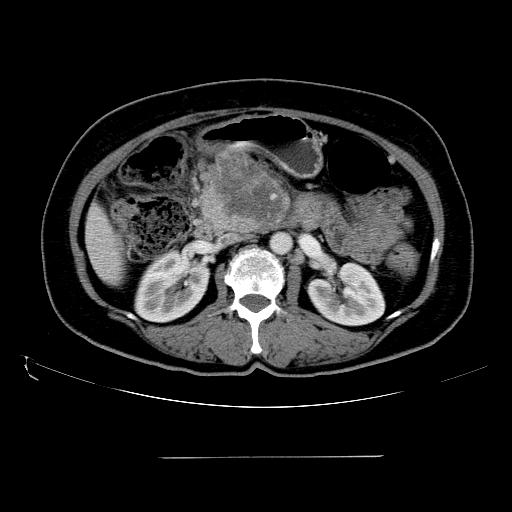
Picture 1: Contrast-enhanced CT, axial slice, soft-tissue window, mean of 3 thin slices.
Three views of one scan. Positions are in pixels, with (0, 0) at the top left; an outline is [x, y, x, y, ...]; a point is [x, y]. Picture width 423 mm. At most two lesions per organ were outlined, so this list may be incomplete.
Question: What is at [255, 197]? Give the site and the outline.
Answer: Pancreatic head mass, 77 × 66 mm; outline [222, 152, 250, 159, 276, 180, 289, 202, 280, 223, 268, 229, 251, 232, 217, 230, 208, 226, 203, 217, 201, 201, 216, 154].
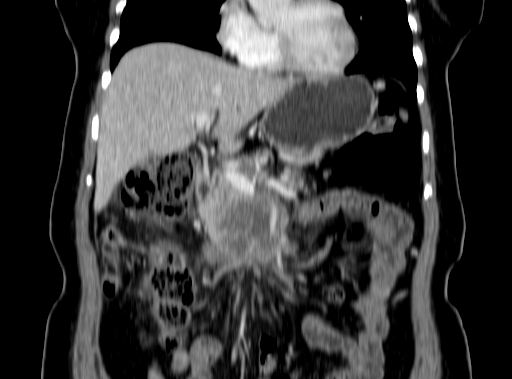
Picture 2: Contrast-enhanced CT, coronal reformat, soft-tissue window.
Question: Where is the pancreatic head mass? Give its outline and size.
Answer: Outline [219, 180, 231, 182, 235, 189, 270, 193, 284, 206, 287, 218, 284, 230, 286, 243, 281, 245, 281, 256, 273, 263, 252, 264, 235, 270, 213, 270, 214, 269, 206, 261, 203, 248, 208, 240, 204, 230, 205, 222, 197, 207, 213, 194], 82 × 79 mm.
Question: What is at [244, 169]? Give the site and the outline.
Answer: Mesenteric lymph node, 14 mm in short axis; outline [244, 153, 251, 153, 255, 162, 254, 165, 256, 166, 254, 174, 251, 176, 248, 176, 246, 174, 240, 171, 240, 164, 242, 163, 239, 162, 241, 161].
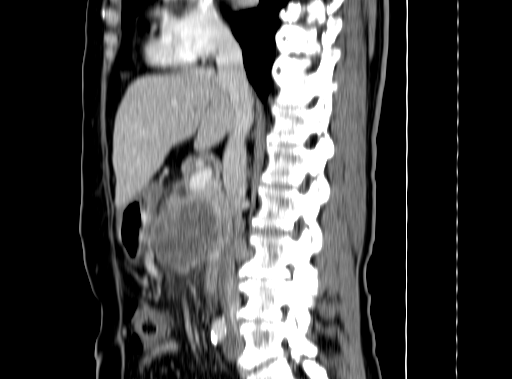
Picture 3: Contrast-enhanced CT, sagittal reformat, soft-tissue window.
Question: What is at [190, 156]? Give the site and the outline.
Answer: Mesenteric lymph node, 21 × 12 mm; outline [190, 153, 192, 153, 193, 156, 193, 158, 194, 161, 195, 162, 194, 163, 194, 170, 190, 176, 184, 176, 181, 173, 180, 167, 186, 157].
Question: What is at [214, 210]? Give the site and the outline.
Answer: Pancreatic head mass, 90 mm in long axis; outline [185, 179, 189, 188, 204, 188, 210, 180, 219, 180, 231, 212, 232, 230, 227, 245, 219, 253, 218, 261, 201, 259, 196, 269, 182, 276, 168, 276, 156, 260, 151, 239, 157, 215, 175, 182].
Whole pancreatic head mass: 79 × 68 × 81 mm (long axis, short axis, height); volume about 200 mL.
Pathology of the pancreatic head mass: pancreatic ductal adenocarcinoma.